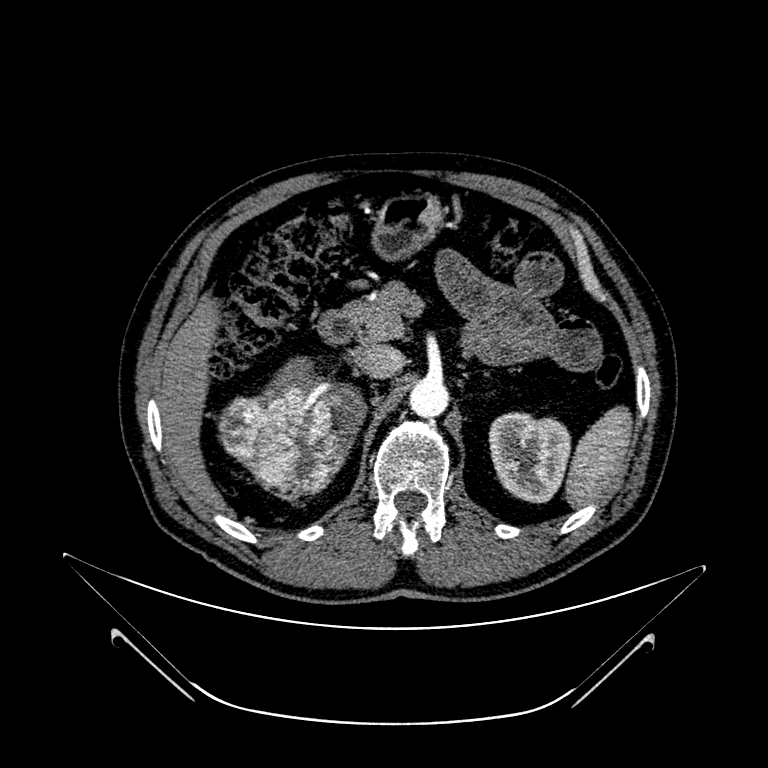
Picture 1: Axial slice of an arterial-phase CT, soft-tissue window (W 300, L 70).
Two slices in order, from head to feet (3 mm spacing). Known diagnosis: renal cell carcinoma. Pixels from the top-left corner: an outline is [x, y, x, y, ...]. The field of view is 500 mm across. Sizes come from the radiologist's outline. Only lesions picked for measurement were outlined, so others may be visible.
FINDINGS: The outlined region in the right kidney is seen (9.8 × 8.8 cm); outline [301, 356, 310, 358, 320, 374, 357, 389, 365, 405, 362, 423, 336, 473, 322, 490, 308, 496, 293, 496, 265, 486, 224, 449, 218, 430, 220, 414, 226, 405, 240, 397, 258, 393, 284, 364].
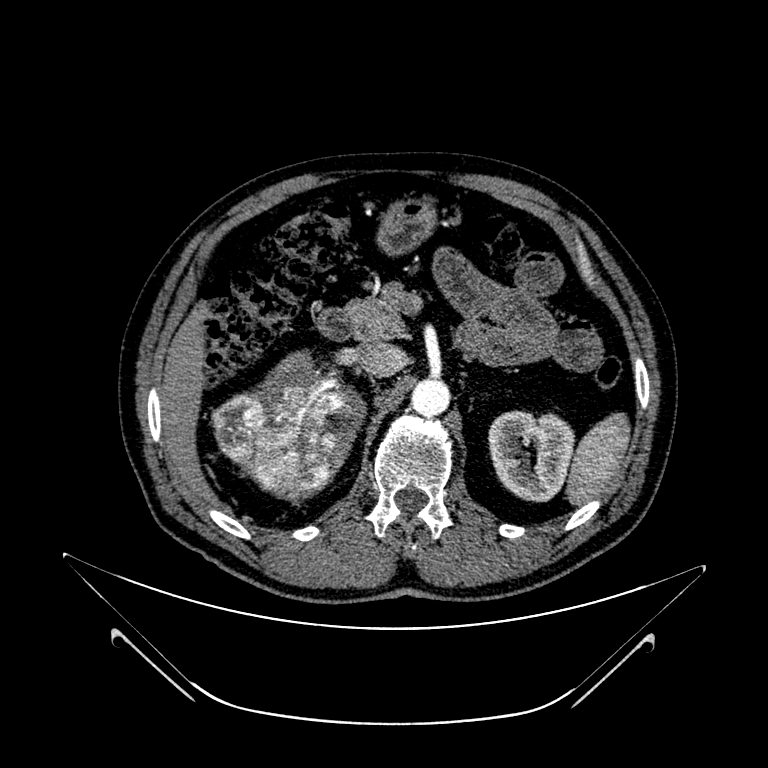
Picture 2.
FINDINGS:
1. Outlined region in the right kidney (part 1 of 2): 10.2 × 9.5 cm; outline [305, 350, 316, 367, 324, 370, 337, 368, 364, 402, 366, 414, 346, 458, 327, 485, 310, 496, 290, 499, 263, 489, 220, 450, 213, 435, 211, 418, 217, 406, 256, 383, 292, 351].
2. The picture shows the outlined region in the right kidney (part 2 of 2), 1.6 × 1.3 cm; outline [346, 347, 355, 349, 356, 354, 354, 363, 349, 366, 337, 363, 333, 358, 335, 352].